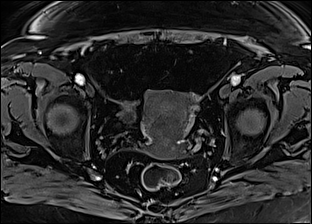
Picture 1: Axial slice of a post-contrast fat-suppressed T1-weighted MRI.
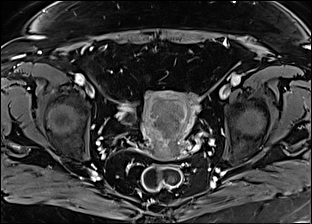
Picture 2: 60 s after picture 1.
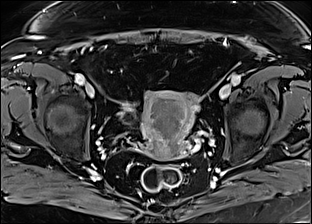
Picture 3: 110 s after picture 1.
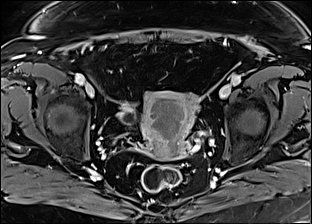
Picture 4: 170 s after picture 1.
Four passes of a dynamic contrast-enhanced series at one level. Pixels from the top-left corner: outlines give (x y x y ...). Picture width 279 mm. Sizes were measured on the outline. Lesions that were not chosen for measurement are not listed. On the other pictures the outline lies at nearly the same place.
Endometrial mass: 41 mm in long axis; outline (156 97 171 98 178 100 185 107 185 118 180 122 179 131 171 140 163 139 158 131 152 128 151 126 151 105 154 98).
Signal of the endometrial mass, relative to picture 1: 1.7× on picture 2, 1.7× on picture 3 and 1.7× on picture 4.
Pathology of the endometrial mass: endometrial carcinoma, endometrioid type.